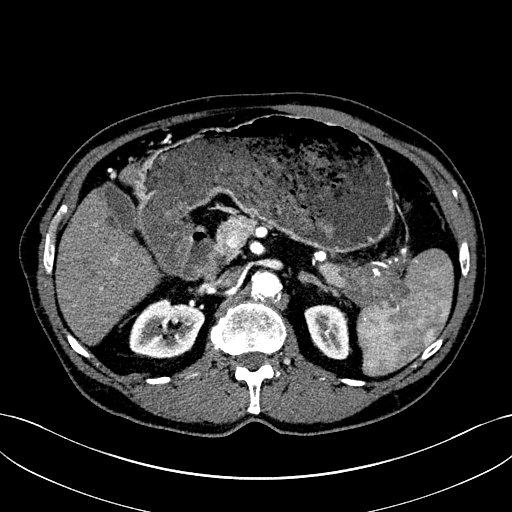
Picture 1: Arterial-phase CT, axial slice, soft-tissue window (W 300, L 70).
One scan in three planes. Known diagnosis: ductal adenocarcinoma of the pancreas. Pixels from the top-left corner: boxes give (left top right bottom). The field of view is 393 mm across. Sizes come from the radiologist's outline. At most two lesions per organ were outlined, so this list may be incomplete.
FINDINGS: Tumor in the tail of the pancreas: 5.7 × 3.8 cm; box (340 253 407 305).
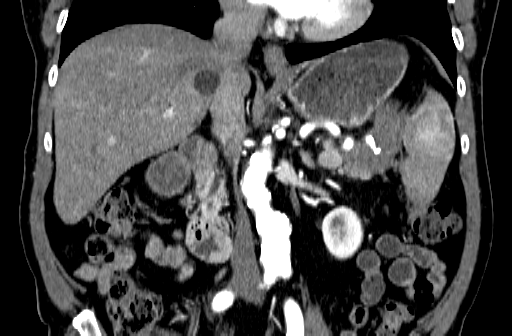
Picture 2: Coronal reformat of an arterial-phase CT, soft-tissue window.
FINDINGS: A tumor in the tail of the pancreas is seen (5.9 cm in long axis); box (342 109 405 174).
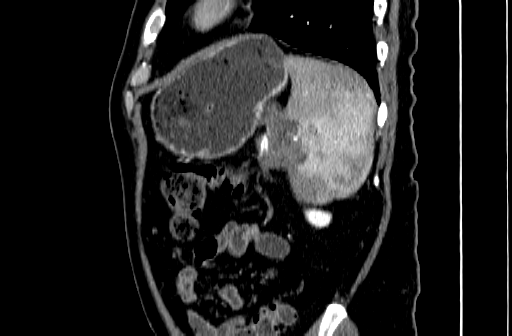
Picture 3: Arterial-phase CT, sagittal reformat, soft-tissue window.
FINDINGS: Tumor in the tail of the pancreas: 5.2 × 4.1 cm; box (253 109 305 174).
Whole tumor in the tail of the pancreas: 5.7 × 3.8 cm across and 5.0 cm from top to bottom; volume about 44 mL.